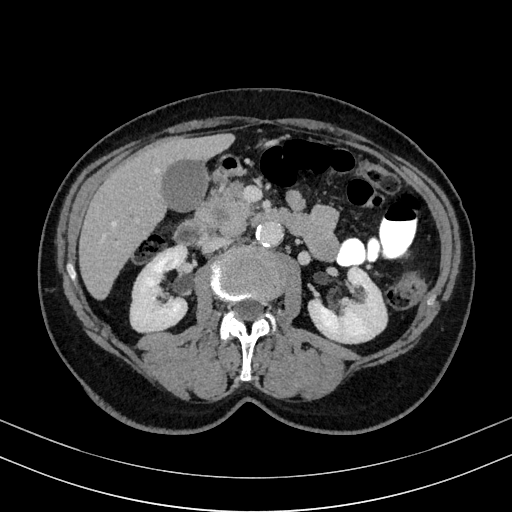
Picture 1: Axial slice of a venous-phase CT, soft-tissue window (W 350, L 50).
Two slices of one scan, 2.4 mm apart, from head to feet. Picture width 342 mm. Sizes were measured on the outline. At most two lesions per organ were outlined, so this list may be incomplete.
- Tumor in the head of the pancreas: 15 × 10 mm, mean 55 HU
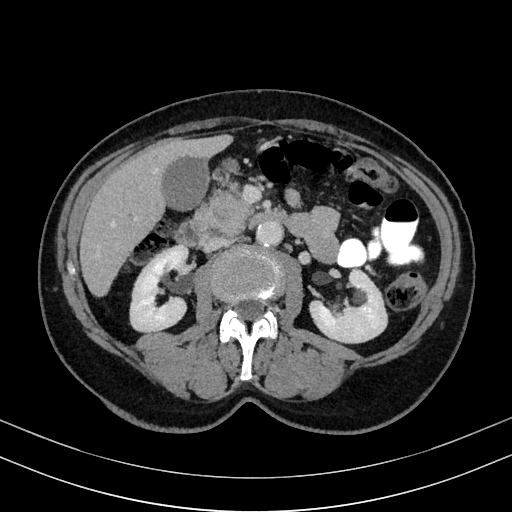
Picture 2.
- Tumor in the head of the pancreas: 11 × 8 mm, mean 65 HU
Pathology of the tumor in the head of the pancreas: ductal adenocarcinoma of the pancreas.